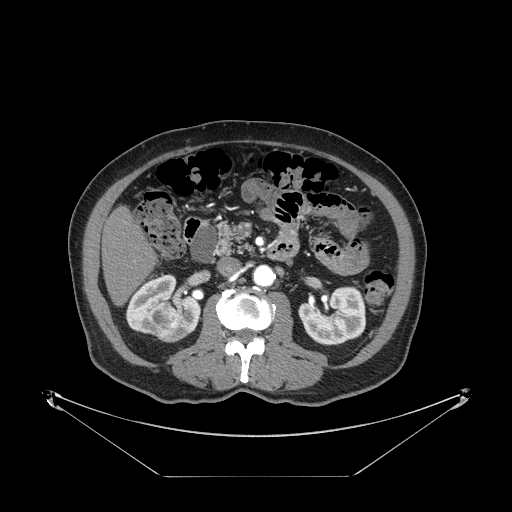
Axial slice of a contrast-enhanced CT, soft-tissue window (W 400, L 40), mean of 5 thin slices.
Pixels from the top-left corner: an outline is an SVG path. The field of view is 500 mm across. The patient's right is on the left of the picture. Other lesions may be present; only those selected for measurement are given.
[{"finding": "right renal mass", "details": "34 × 30 mm, mean 105 HU", "outline": "M163 302H168L170 303L179 316L180 324L179 327L175 333L168 336L161 334L148 322L147 318L148 313L153 306Z"}]
Tissue diagnosis of the right renal mass: renal cell carcinoma of the clear cell type.